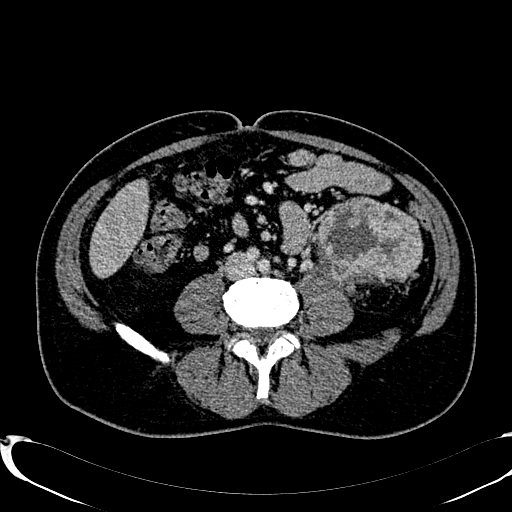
Picture 1: Axial slice of a contrast-enhanced CT (venous phase), soft-tissue window (W 300, L 70).
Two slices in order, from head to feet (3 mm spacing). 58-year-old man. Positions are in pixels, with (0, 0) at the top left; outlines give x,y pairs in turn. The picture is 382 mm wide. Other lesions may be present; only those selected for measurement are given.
- Outlined region in the left kidney: 8.1 cm in long axis; outline (363,197,389,205,408,214,417,225,422,254,417,268,408,278,403,280,359,283,350,292,331,283,325,276,320,265,317,247,320,221,327,210,348,199)
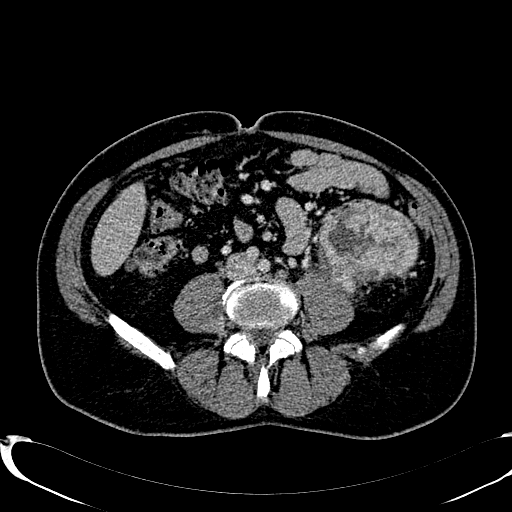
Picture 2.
- Outlined region in the left kidney: 7.6 × 7.1 cm; outline (360,199,379,203,403,214,415,232,417,254,410,268,366,282,352,293,336,286,324,274,319,256,321,222,327,212,349,201)
Tissue diagnosis of the tumor in the left kidney: renal cell carcinoma of the clear cell type.